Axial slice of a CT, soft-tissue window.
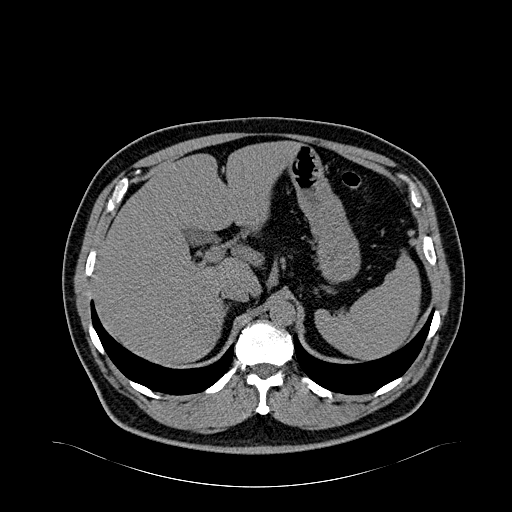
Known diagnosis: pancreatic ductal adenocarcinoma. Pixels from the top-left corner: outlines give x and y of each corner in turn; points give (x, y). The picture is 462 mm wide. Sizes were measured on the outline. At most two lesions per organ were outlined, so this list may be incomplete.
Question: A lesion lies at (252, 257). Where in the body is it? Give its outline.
Answer: Lymph node, 33 × 14 mm; <outline>234 245 242 245 255 250 261 256 262 265 253 266 248 261 237 258 231 252 231 247</outline>.